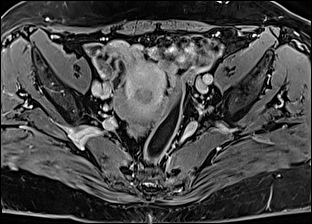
Picture 1: Axial slice of a post-contrast fat-suppressed T1-weighted MRI.
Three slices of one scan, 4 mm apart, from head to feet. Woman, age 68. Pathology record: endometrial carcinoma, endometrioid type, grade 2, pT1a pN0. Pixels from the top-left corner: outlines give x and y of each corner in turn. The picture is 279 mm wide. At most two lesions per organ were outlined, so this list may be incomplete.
The uterus is seen (5.1 × 3.4 cm); <outline>143 63 151 63 163 72 164 88 154 113 146 118 140 118 131 112 127 104 127 82 131 70</outline>.
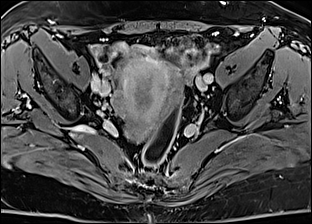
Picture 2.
The picture shows the uterus with the tumor inside it, 5.8 cm in long axis; <outline>143 59 160 63 168 76 168 86 160 110 149 123 139 123 131 119 123 98 123 79 128 65</outline>.
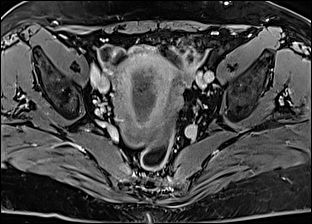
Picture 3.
The picture shows the uterus with the tumor inside it, 6.8 cm in long axis; <outline>140 53 161 57 172 71 170 92 161 116 155 125 146 128 139 128 133 123 126 110 123 93 124 63 129 56</outline>.